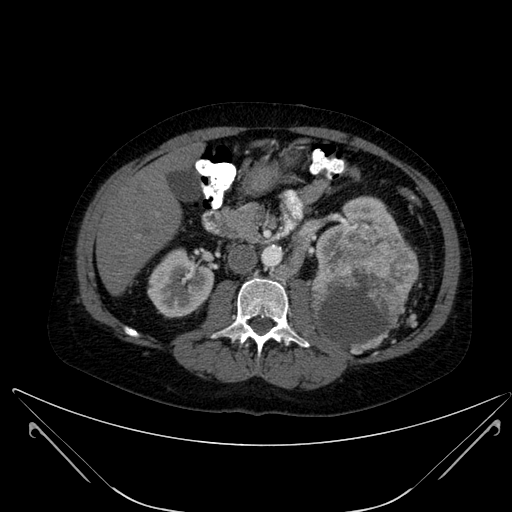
Picture 1: Axial slice of a contrast-enhanced CT, soft-tissue window (W 450, L 110), mean of 3 thin slices. 426 mm wide.
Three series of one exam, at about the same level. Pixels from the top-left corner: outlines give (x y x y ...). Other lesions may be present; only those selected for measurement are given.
[{"finding": "tumor in the left kidney", "details": "108 × 78 mm, mean 70 HU", "outline": "(361 223 375 223 398 231 416 259 417 273 394 323 380 344 365 348 342 346 321 336 315 327 310 306 312 284 320 264 350 228)"}]
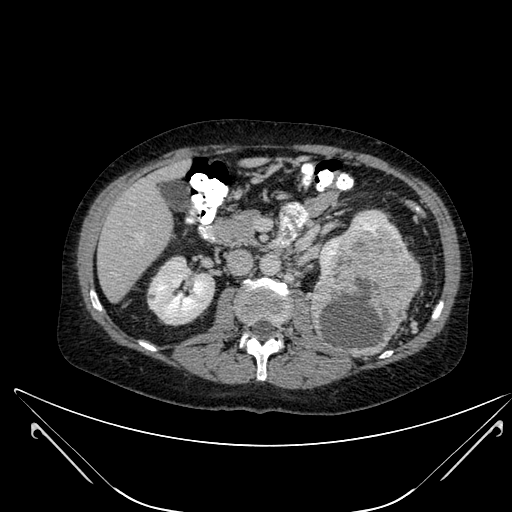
Picture 2: Venous-phase CT, axial slice, soft-tissue window (W 350, L 50). 425 mm wide.
[{"finding": "tumor in the left kidney", "details": "114 mm in long axis, averaging 70 HU", "outline": "(388 226 396 229 417 263 421 278 420 285 407 304 405 318 383 348 376 353 351 353 325 346 319 340 311 321 311 299 321 272 333 255 341 237 345 231 355 228)"}]
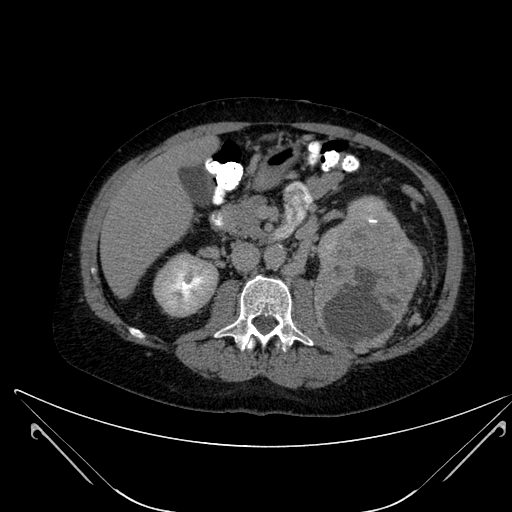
Picture 3: Contrast-enhanced CT (delayed phase), axial slice, soft-tissue window (W 400, L 90), mean of 3 thin slices. 423 mm wide.
[{"finding": "tumor in the left kidney", "details": "111 × 79 mm, about 60 HU", "outline": "(384 217 400 226 416 247 422 262 420 275 409 301 386 342 376 346 350 346 338 343 324 334 316 319 314 293 318 274 327 254 350 225 365 218)"}]
The tumor in the left kidney measures 70 HU on picture 1, 70 HU on picture 2 (venous phase) and 60 HU on picture 3 (delayed phase).
Tissue diagnosis of the tumor in the left kidney: clear cell RCC.